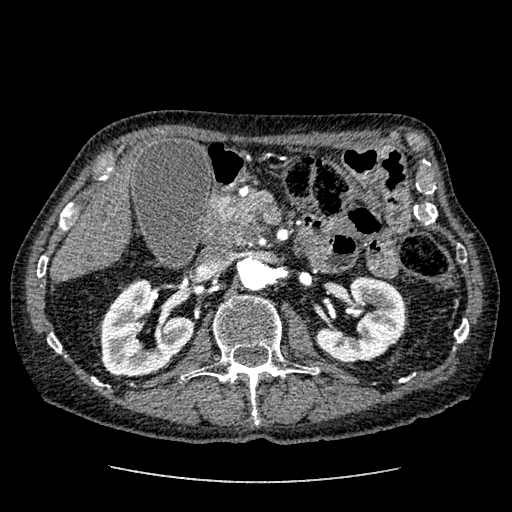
Axial slice of a contrast-enhanced CT (arterial phase), soft-tissue window (W 350, L 50).
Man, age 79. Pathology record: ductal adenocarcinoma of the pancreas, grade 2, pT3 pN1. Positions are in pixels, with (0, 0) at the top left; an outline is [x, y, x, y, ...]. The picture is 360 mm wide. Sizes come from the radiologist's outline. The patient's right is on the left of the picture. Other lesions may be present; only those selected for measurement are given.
Tumor in the head of the pancreas: 38 mm in long axis; outline [222, 198, 232, 198, 242, 201, 254, 217, 255, 231, 253, 237, 240, 244, 213, 244, 206, 242, 203, 228, 206, 213, 212, 202].